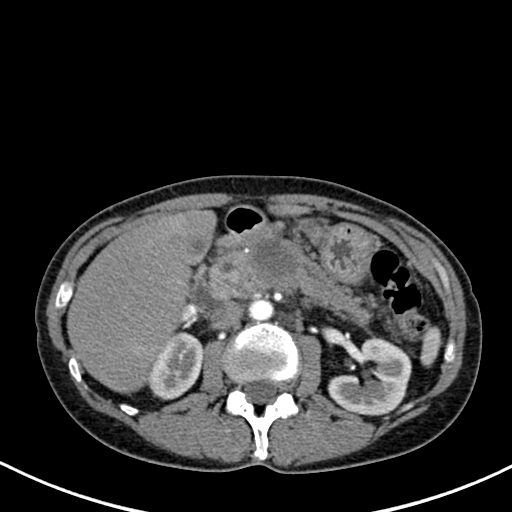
Picture 1: Contrast-enhanced CT, axial slice, soft-tissue window (W 350, L 50).
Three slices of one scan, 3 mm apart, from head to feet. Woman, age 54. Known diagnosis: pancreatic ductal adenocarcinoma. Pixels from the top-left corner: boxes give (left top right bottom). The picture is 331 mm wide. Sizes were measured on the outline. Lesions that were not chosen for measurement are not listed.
- Mass in the pancreas: 3.7 cm in long axis, about 35 HU; box (248 238 305 286)
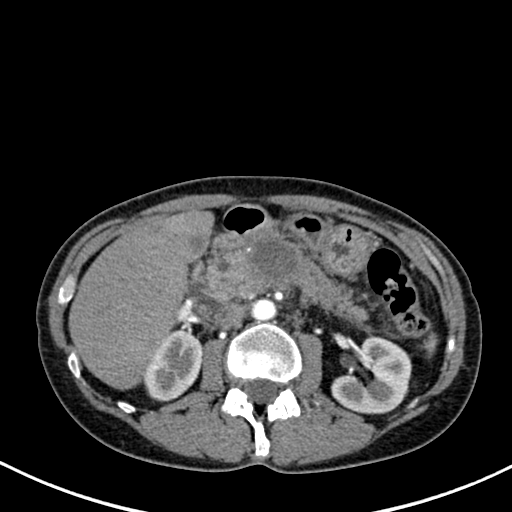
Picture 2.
- Mass in the pancreas: 4.0 cm in long axis, mean 35 HU; box (246 239 305 283)
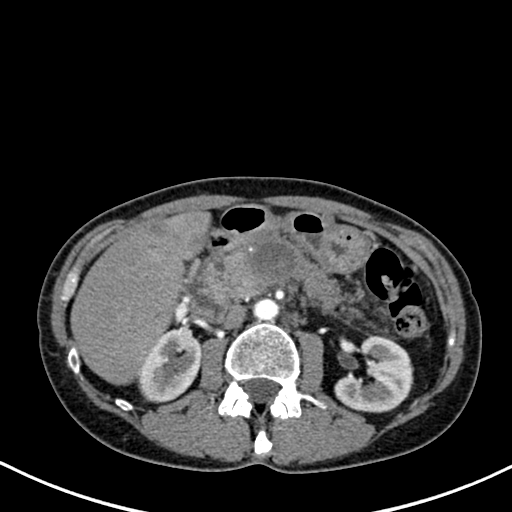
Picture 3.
- Mass in the pancreas: 3.5 × 2.8 cm, about 30 HU; box (250 238 302 280)